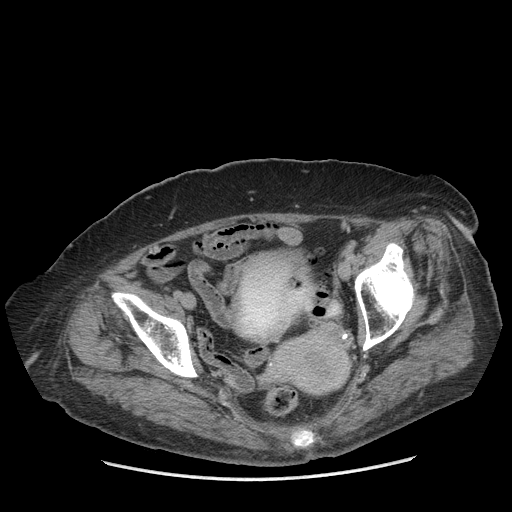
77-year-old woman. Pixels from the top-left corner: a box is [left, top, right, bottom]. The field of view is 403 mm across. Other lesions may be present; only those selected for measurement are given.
The picture shows an endometrial mass, 3.0 cm in long axis, averaging 80 HU; box [304, 349, 333, 381].
Tissue diagnosis of the endometrial mass: endometrioid adenocarcinoma of the endometrium.
CT, axial slice, soft-tissue window (W 400, L 40).